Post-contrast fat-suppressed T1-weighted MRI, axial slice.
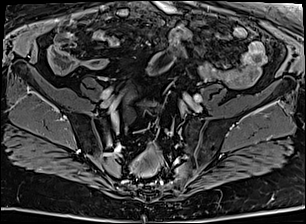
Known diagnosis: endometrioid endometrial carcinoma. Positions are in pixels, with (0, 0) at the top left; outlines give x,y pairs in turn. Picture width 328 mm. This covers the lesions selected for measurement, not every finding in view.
FINDINGS: Edge of the lesion in the right ovary: 39 × 15 mm; outline (134,88,137,96,131,105,135,112,135,118,132,122,128,123,125,121,123,117,122,105,124,96,128,90).